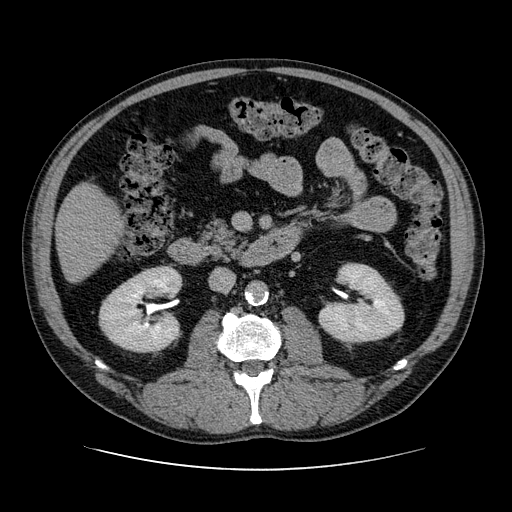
Picture 1: Delayed-phase CT, axial slice, soft-tissue window (W 350, L 50).
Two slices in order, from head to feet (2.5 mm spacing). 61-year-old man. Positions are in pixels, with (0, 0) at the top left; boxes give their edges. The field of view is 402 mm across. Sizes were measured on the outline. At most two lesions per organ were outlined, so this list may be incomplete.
The picture shows a lesion in the right kidney, 0.9 × 0.8 cm; box (left=166, top=280, right=176, bottom=288).
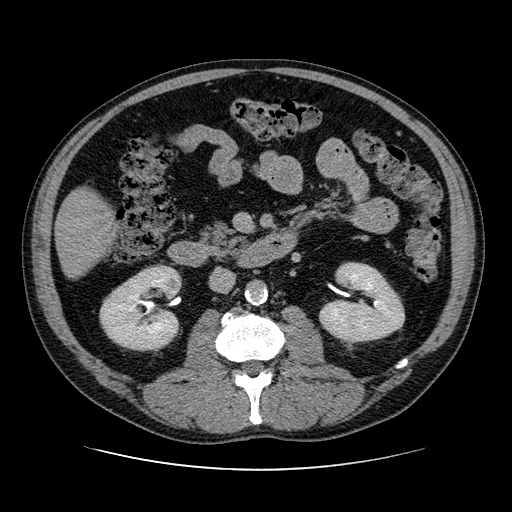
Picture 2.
A lesion in the right kidney is seen (1.1 × 1.1 cm, mean 70 HU); box (left=166, top=277, right=178, bottom=290).